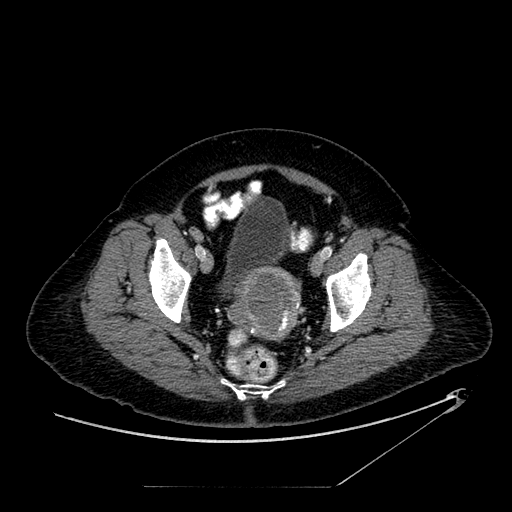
Picture 1: Contrast-enhanced CT, axial slice, soft-tissue window (W 400, L 90).
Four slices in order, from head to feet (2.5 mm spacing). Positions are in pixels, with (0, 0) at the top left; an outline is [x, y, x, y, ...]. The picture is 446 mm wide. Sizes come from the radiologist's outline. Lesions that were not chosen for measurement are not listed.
The uterus (wall and tumor together) is seen (68 × 64 mm); outline [270, 266, 287, 272, 298, 283, 300, 289, 296, 323, 286, 337, 279, 339, 256, 335, 230, 321, 228, 317, 229, 309, 235, 301, 234, 289, 248, 273, 261, 267].
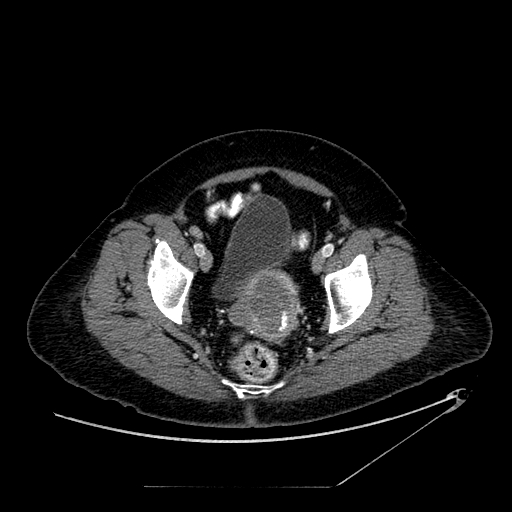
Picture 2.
Uterus (wall and tumor together): 66 × 60 mm; outline [267, 269, 276, 269, 288, 275, 298, 292, 299, 310, 296, 323, 288, 336, 279, 342, 255, 336, 244, 327, 232, 324, 228, 318, 229, 311, 244, 284, 254, 275].
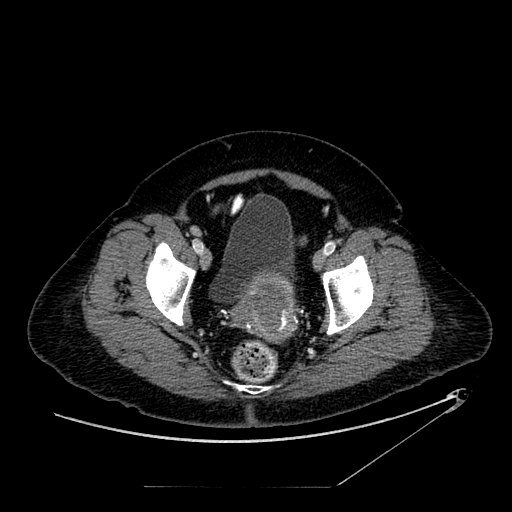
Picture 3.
The picture shows the uterus (wall and tumor together), 61 × 57 mm; outline [269, 274, 287, 280, 294, 293, 296, 328, 289, 338, 279, 342, 270, 342, 239, 327, 231, 318, 249, 284].
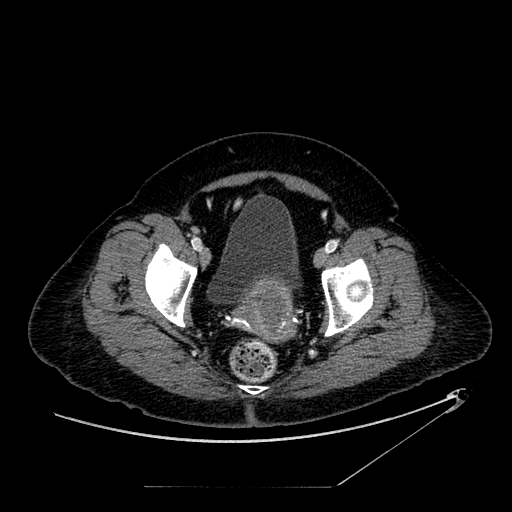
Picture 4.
The uterus (wall and tumor together) is seen (58 mm in long axis); outline [262, 280, 278, 281, 287, 287, 291, 296, 291, 317, 297, 331, 286, 341, 266, 341, 241, 328, 233, 320, 235, 310, 248, 291].
The tumor in the uterus proved to be endometrial carcinoma, endometrioid type.